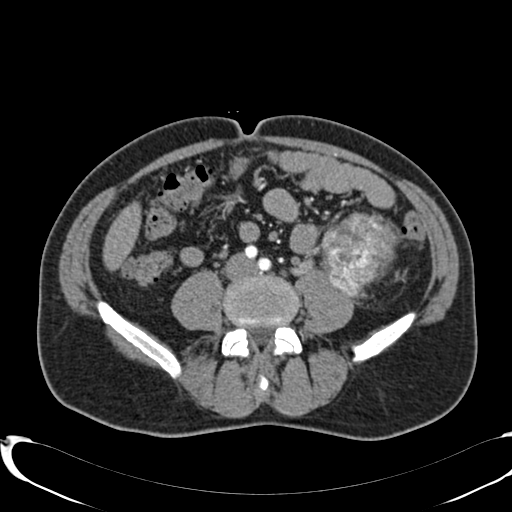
Picture 1: Axial slice of a contrast-enhanced CT (arterial phase), soft-tissue window (W 400, L 40), mean of 3 thin slices. 382 mm wide.
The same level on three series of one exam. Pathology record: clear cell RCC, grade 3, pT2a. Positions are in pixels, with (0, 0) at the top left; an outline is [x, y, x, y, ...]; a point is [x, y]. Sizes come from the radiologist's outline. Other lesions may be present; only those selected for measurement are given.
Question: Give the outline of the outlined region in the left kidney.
Answer: Outline [357, 211, 375, 211, 395, 221, 400, 235, 399, 246, 391, 266, 384, 277, 365, 287, 359, 294, 351, 296, 340, 291, 330, 280, 320, 255, 321, 241, 327, 228, 345, 215], 6.7 × 5.5 cm, about 75 HU.
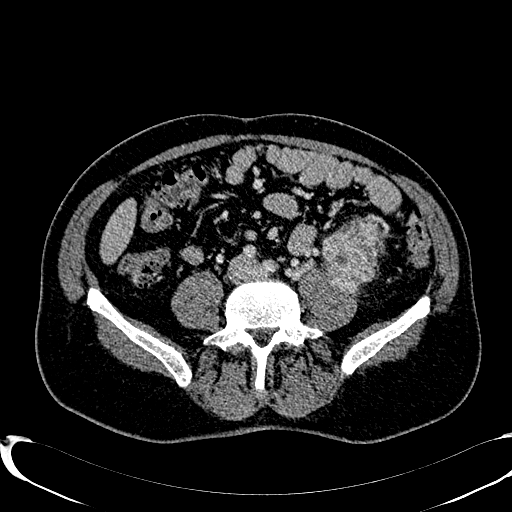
Picture 2: Venous-phase CT, axial slice, soft-tissue window (W 300, L 70). 382 mm wide.
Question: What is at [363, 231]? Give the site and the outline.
Answer: Outlined region in the left kidney, 5.7 × 4.4 cm, about 90 HU; outline [356, 218, 364, 218, 376, 225, 383, 247, 373, 277, 357, 287, 353, 292, 345, 292, 329, 283, 322, 259, 322, 245, 330, 233, 346, 222].
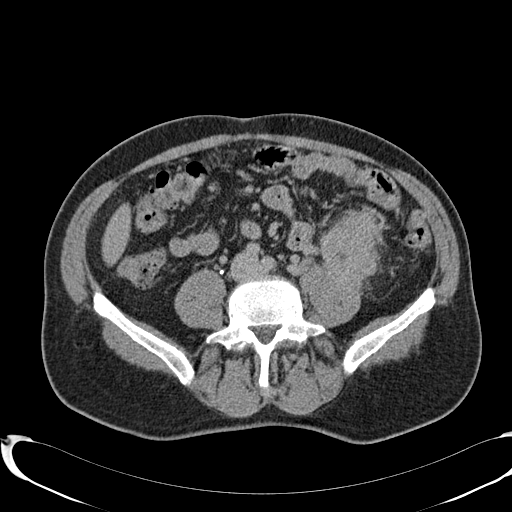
Picture 3: Axial slice of a delayed-phase CT, soft-tissue window (W 400, L 40), mean of 3 thin slices. 383 mm wide.
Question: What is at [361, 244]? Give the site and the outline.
Answer: Outlined region in the left kidney, 5.1 × 4.6 cm, mean 60 HU; outline [356, 211, 367, 212, 383, 223, 386, 230, 386, 246, 379, 264, 371, 271, 359, 274, 332, 268, 323, 251, 327, 231, 343, 215].
The outlined region in the left kidney measures 75 HU on picture 1 (arterial phase), 90 HU on picture 2 (venous phase) and 60 HU on picture 3 (delayed phase).